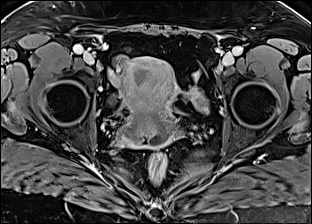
Picture 1: Axial slice of a post-contrast fat-suppressed T1-weighted MRI.
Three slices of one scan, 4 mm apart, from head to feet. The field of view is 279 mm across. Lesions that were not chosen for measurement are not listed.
The uterus with the tumor inside it is seen (8.2 × 5.1 cm).
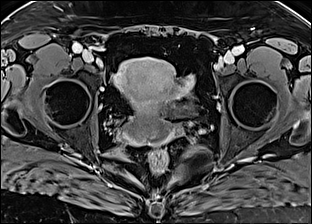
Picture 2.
Uterus with the tumor inside it: 8.0 × 5.3 cm.
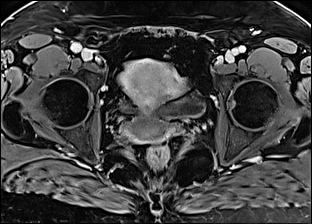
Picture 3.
Uterus with the tumor inside it: 7.4 × 5.0 cm.
Pathology of the tumor in the uterus: endometrial carcinoma, endometrioid type.